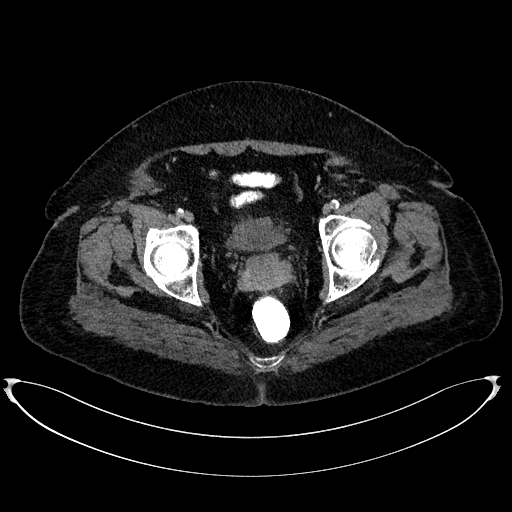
Picture 1: Axial slice of a contrast-enhanced CT (venous phase), soft-tissue window (W 360, L 60).
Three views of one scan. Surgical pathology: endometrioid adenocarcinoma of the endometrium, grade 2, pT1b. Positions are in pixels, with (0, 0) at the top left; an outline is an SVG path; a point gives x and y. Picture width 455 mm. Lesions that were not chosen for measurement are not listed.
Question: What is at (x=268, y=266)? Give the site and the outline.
Answer: Uterus with the tumor inside it, 51 × 32 mm, averaging 55 HU; outline M275 253L279 259L287 260L291 264L294 277L291 281L272 288L242 291L238 283L247 261L252 256Z.
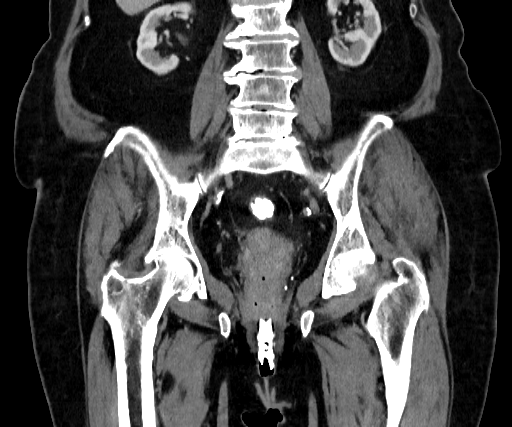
Picture 2: Coronal reformat of a venous-phase CT, soft-tissue window (W 360, L 60).
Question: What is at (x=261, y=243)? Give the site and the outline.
Answer: Uterus with the tumor inside it, 55 × 51 mm, about 55 HU; outline M269 228L285 244L290 245V249L295 250L286 263V281H244L245 275L239 263L251 231Z.
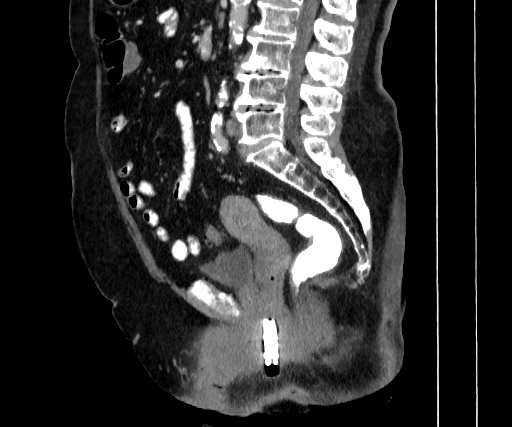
Picture 3: Sagittal reformat of a venous-phase CT, soft-tissue window (W 360, L 60).
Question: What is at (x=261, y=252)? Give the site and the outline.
Answer: Uterus with the tumor inside it, 90 × 38 mm, mean 60 HU; outline M226 197H247L265 222L286 240L290 259L282 275L283 281H257L253 251L231 235L222 222L220 209Z.
In three dimensions the uterus with the tumor inside it is 53 × 33 mm across and 78 mm from top to bottom, with a volume near 76 mL.